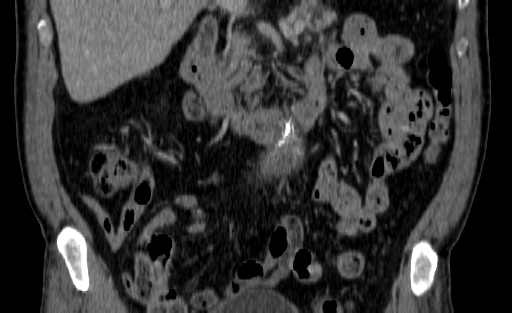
Coronal reformat of a CT, soft-tissue window (W 450, L 110).
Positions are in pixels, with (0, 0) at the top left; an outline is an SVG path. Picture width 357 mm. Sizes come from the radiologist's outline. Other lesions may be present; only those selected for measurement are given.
The picture shows a part of the region outlined for the tumor in the pancreas at the edge of the picture, outline M300 0H323L327 4L328 7V10L333 14L334 18L331 20L327 27L322 29L321 30L318 31H311L306 27L308 21L304 18L306 15L301 13L298 10L300 6L297 3Z.